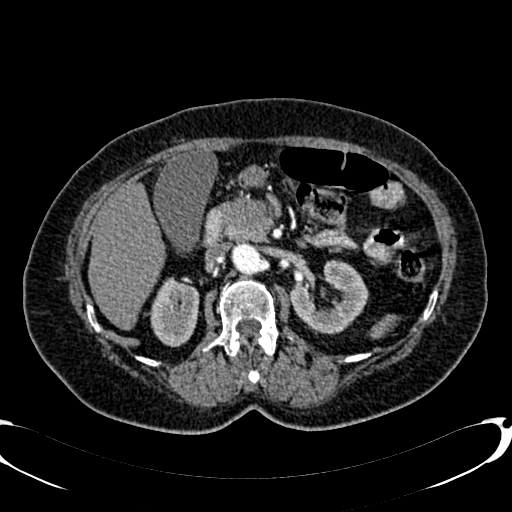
Axial slice of a contrast-enhanced CT, soft-tissue window.
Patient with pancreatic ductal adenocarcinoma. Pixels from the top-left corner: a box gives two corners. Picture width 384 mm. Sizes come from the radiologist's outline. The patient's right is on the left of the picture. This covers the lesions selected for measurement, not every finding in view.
Measured lesion: A pancreatic head mass is seen (3.4 × 2.5 cm); box x1=227 y1=198 x2=272 y2=230.